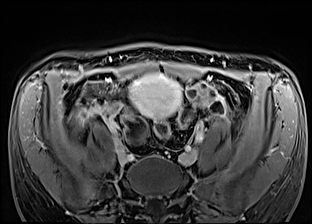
Picture 1: Oblique axial slice of a post-contrast fat-suppressed T1-weighted MRI.
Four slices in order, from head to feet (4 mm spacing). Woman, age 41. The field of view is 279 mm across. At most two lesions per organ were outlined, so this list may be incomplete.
- Uterus: 50 × 41 mm
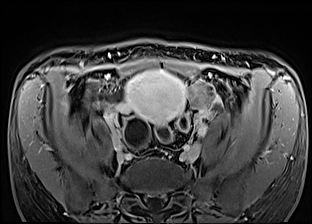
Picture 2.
- Uterus (wall and tumor together): 63 × 51 mm
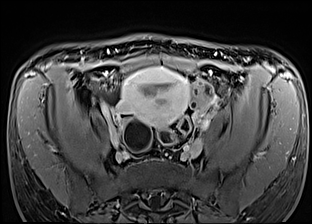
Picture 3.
- Uterus (wall and tumor together): 68 × 56 mm
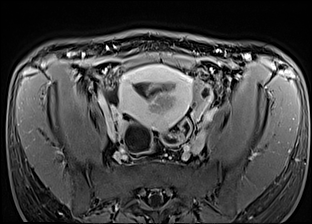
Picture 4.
- Uterus (wall and tumor together): 70 × 62 mm
Tissue diagnosis of the tumor in the uterus: endometrioid endometrial carcinoma.